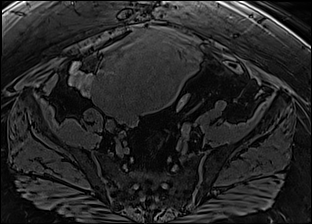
Picture 1: Axial slice of a post-contrast fat-suppressed T1-weighted MRI.
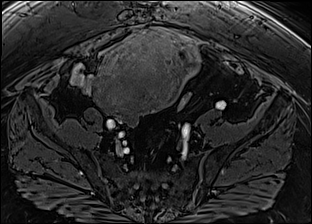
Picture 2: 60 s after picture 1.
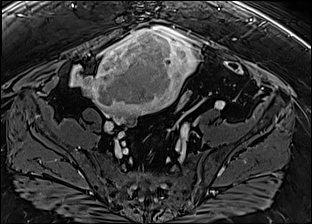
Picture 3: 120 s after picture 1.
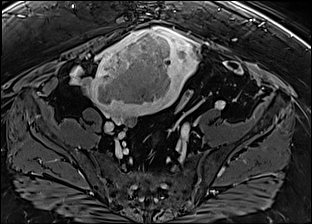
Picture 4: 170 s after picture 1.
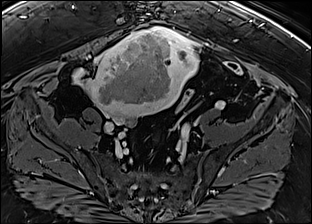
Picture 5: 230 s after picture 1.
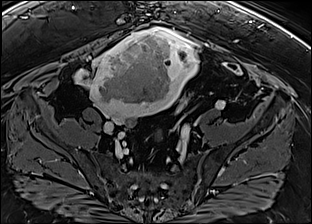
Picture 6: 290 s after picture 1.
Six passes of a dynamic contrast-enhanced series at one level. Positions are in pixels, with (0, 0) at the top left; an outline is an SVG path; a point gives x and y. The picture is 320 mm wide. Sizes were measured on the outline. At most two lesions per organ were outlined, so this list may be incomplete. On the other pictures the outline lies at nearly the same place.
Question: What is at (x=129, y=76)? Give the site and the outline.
Answer: Uterus with the tumor inside it, 119 × 84 mm; outline M155 29L191 45L198 58V69L168 107L154 113L130 116L118 124L93 104L90 87L102 56L131 33Z.
Compared with picture 1, the uterus with the tumor inside it has a signal of 1.3× on picture 2, 2.3× on picture 3, 2.4× on picture 4, 2.4× on picture 5 and 2.4× on picture 6.
Pathology of the tumor in the uterus: endometrioid adenocarcinoma of the endometrium.